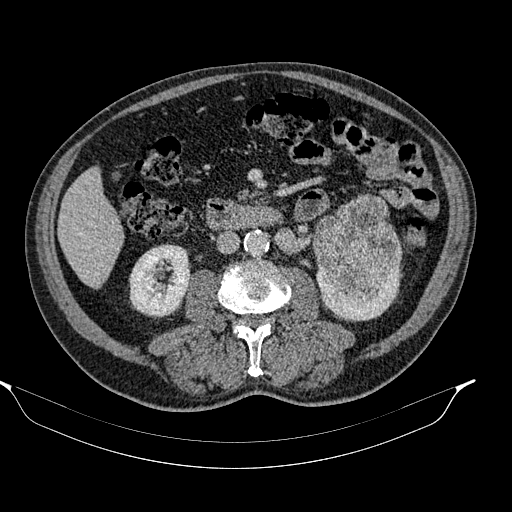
Picture 1: Contrast-enhanced CT (venous phase), axial slice, soft-tissue window (W 400, L 40).
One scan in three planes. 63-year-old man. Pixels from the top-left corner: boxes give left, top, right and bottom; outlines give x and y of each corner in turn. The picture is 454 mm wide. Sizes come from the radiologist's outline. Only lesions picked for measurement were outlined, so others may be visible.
FINDINGS:
1. Retroperitoneal lymph node (no. 1): 24 × 18 mm, about 80 HU; <outline>285 228 293 232 297 243 296 251 287 252 278 247 275 239 275 235 278 230</outline>.
2. Mass in the left kidney: 88 mm in long axis, averaging 65 HU; <outline>375 195 385 201 389 223 399 242 401 256 397 271 375 287 338 287 325 278 315 258 313 243 317 223 322 217 333 214 340 206 359 196</outline>.
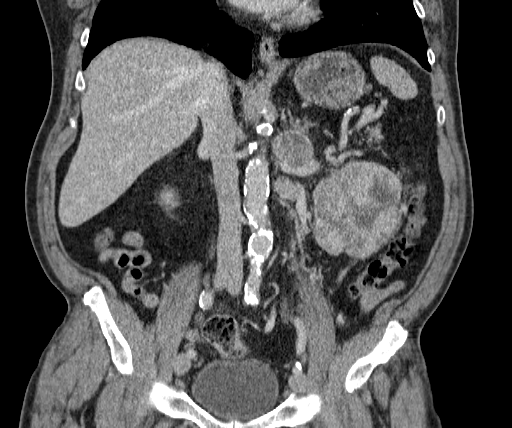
Picture 2: Contrast-enhanced CT (venous phase), coronal reformat, soft-tissue window (W 400, L 40).
FINDINGS:
1. The picture shows a retroperitoneal lymph node (no. 1), 24 × 17 mm, about 80 HU; <outline>283 176 297 186 299 190 296 197 292 199 284 199 280 197 275 190 275 182 278 178</outline>.
2. A retroperitoneal lymph node (no. 2) is seen (32 mm in short axis, about 45 HU); <outline>286 130 299 130 311 142 313 150 312 156 307 163 301 166 289 165 276 156 273 151 272 142 277 135</outline>.
3. Edge of the lesion in the left adrenal gland: 10 × 4 mm; <box>290 120 300 126</box>.
4. A mass in the left kidney is seen (93 × 81 mm, about 65 HU); <outline>349 161 381 164 394 174 399 183 400 214 392 236 362 260 346 253 329 254 321 249 314 235 317 224 313 194 316 186 330 173 330 169 343 167</outline>.
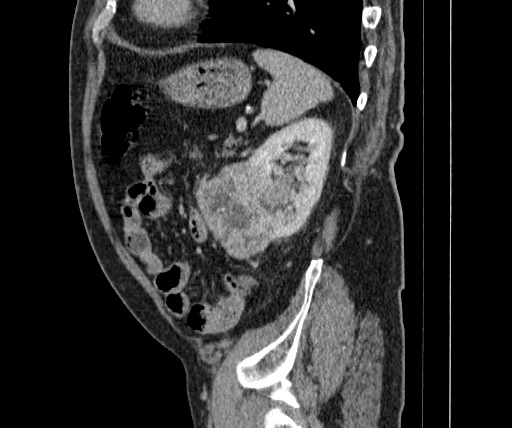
Picture 3: Sagittal reformat of a contrast-enhanced CT (venous phase), soft-tissue window (W 400, L 40).
FINDINGS: Mass in the left kidney: 90 mm in long axis, averaging 65 HU; <outline>254 161 272 176 290 174 292 181 287 184 288 194 282 203 282 217 274 241 258 253 239 260 215 238 197 205 196 193 201 179 215 177 224 166 233 162</outline>.
Whole mass in the left kidney: 91 × 81 mm across and 88 mm from top to bottom; volume about 270 mL.
IMPRESSION: Tissue diagnosis of the mass in the left kidney: clear cell RCC.